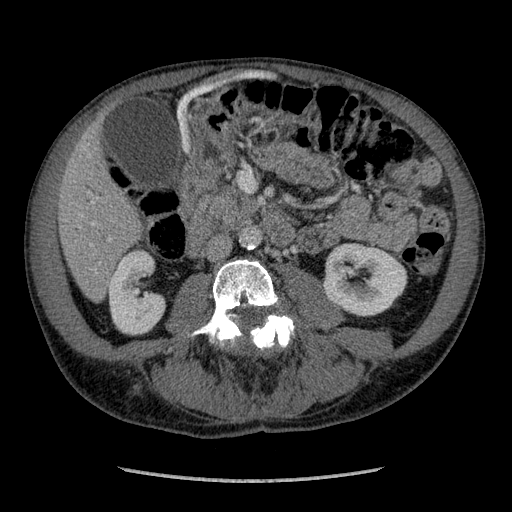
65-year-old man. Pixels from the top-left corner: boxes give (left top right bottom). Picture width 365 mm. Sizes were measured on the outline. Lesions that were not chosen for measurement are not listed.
Selected for measurement:
- Mass in the head of the pancreas: 42 × 29 mm; box (200 185 258 227)
The mass in the head of the pancreas proved to be ductal adenocarcinoma of the pancreas.
Contrast-enhanced CT (venous phase), axial slice, soft-tissue window.